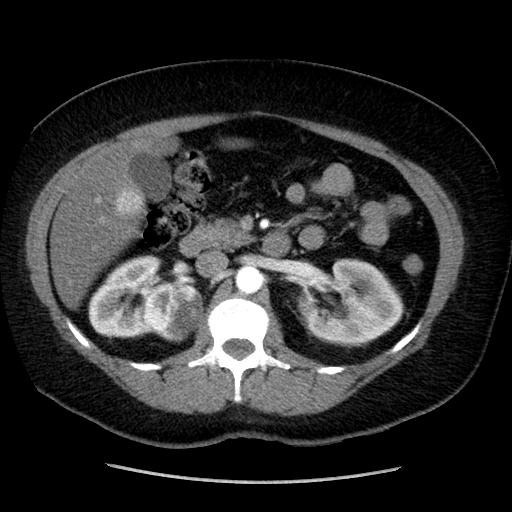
Picture 1: Axial slice of a contrast-enhanced CT, soft-tissue window (W 360, L 60).
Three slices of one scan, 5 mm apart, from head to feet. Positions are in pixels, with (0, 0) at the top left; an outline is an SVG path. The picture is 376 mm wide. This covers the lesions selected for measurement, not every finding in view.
Hepatic lesion: 2.3 × 2.1 cm, about 115 HU; outline M123 188H135L140 190L144 197L143 207L135 214L123 215L119 214L116 209V197Z. A right renal mass is seen (4.5 × 4.3 cm, mean 100 HU); outline M161 284L191 285L202 299L203 309L199 324L190 335L179 340H168L158 335L144 317L143 304L146 296Z.
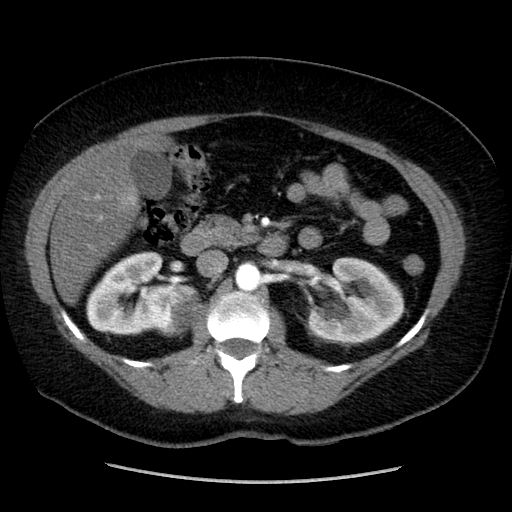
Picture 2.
The edge of the hepatic lesion is seen (1.3 cm in long axis); outline M131 192L136 193L137 200L135 204L131 206H125L122 204L121 199L125 194Z. A right renal mass is seen (4.3 × 3.8 cm, about 100 HU); outline M168 283H184L193 286L203 300L202 311L188 330L177 334H168L159 330L150 321L146 311V301L150 291L155 287Z.
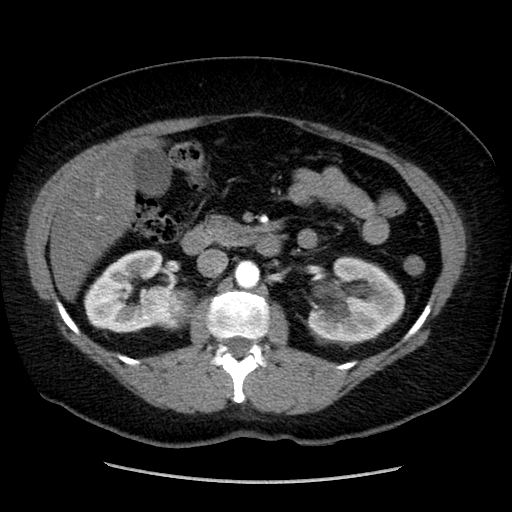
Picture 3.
A right renal mass is seen (4.0 × 3.1 cm, averaging 110 HU); outline M157 287L184 288L194 295L195 306L185 324L177 328H169L152 321L146 316L143 307L144 295Z.